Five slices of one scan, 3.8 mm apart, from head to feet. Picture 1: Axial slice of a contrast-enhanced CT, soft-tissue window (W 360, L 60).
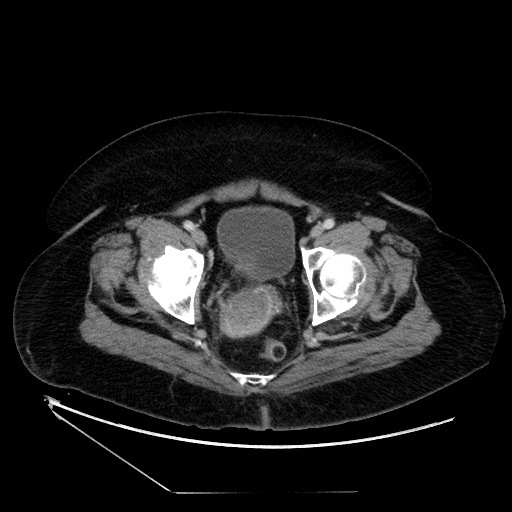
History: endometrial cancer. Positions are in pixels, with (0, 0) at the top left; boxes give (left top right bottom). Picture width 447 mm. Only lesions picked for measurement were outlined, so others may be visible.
- Uterus with the tumor inside it (part 1 of 2): 14 mm in long axis; box (235 263 250 271)
- Uterus with the tumor inside it (part 2 of 2): 60 × 40 mm, mean 65 HU; box (220 283 281 336)
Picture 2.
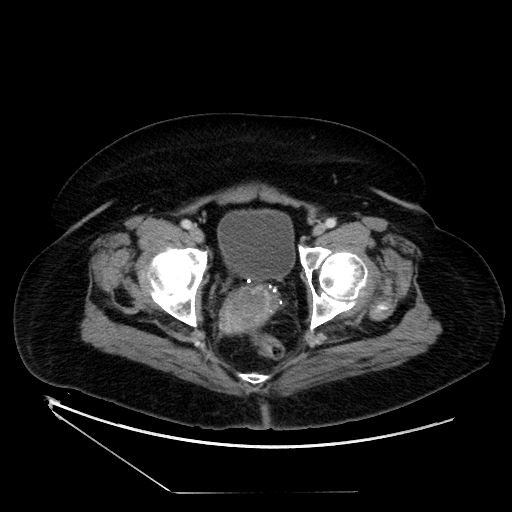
- Uterus: 61 × 36 mm, mean 70 HU; box (219 283 280 333)
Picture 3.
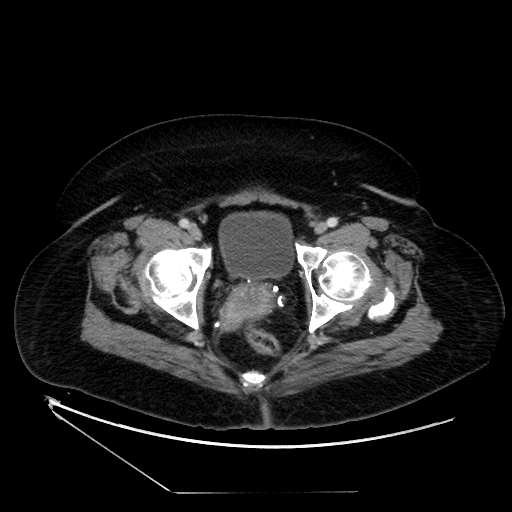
- Uterus: 56 × 33 mm, mean 70 HU; box (219 282 275 330)
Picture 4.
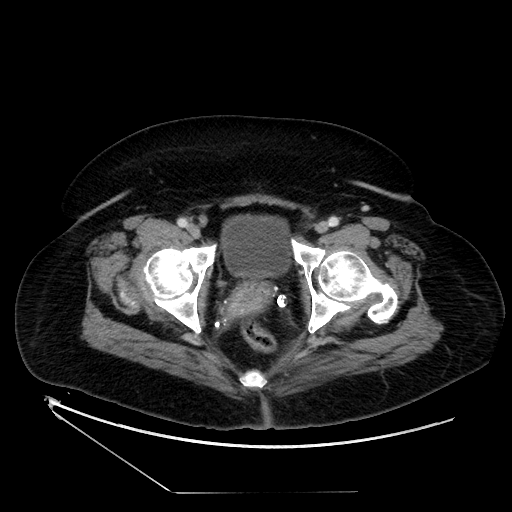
- Edge of the uterus: 45 × 29 mm; box (227 280 273 317)
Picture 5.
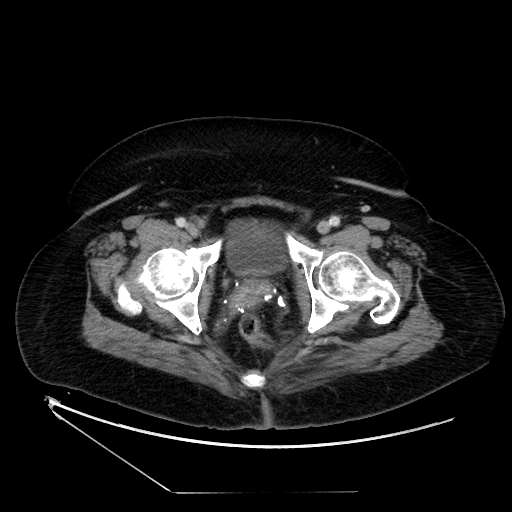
- Outer part of the uterus: 31 × 22 mm; box (234 281 266 307)